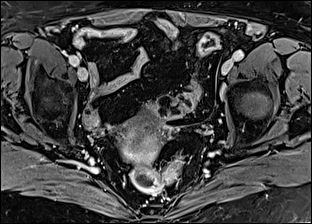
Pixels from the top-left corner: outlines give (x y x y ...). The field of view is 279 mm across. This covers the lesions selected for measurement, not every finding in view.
- Endometrial mass: 3.1 cm in long axis; outline (145 124 148 125 150 128 148 141 151 147 151 152 143 155 134 155 128 153 125 150 125 143 132 135 135 128)
Pathology of the endometrial mass: endometrioid adenocarcinoma of the endometrium.
Post-contrast fat-suppressed T1-weighted MRI, axial slice.